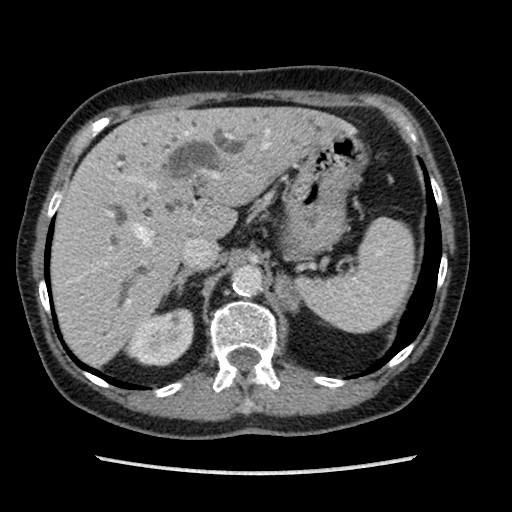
CT, axial slice, soft-tissue window (W 400, L 50).
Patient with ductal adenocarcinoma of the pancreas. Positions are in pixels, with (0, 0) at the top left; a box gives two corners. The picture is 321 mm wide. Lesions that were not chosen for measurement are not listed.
- Mass in the left adrenal gland: 2.2 cm in long axis, averaging 55 HU; box x1=279 y1=279 x2=301 y2=312